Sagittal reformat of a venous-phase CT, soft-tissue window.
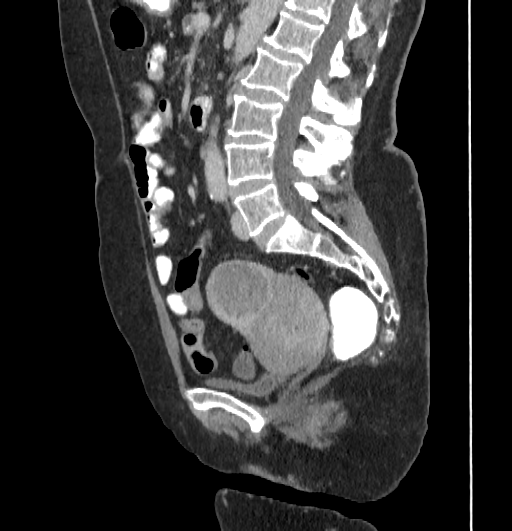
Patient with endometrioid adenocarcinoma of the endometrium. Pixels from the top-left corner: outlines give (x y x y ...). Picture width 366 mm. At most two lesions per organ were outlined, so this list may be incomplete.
- Uterus (wall and tumor together): 9.8 × 6.5 cm; outline (226 260 252 260 308 285 319 298 325 311 328 326 326 345 296 373 272 375 256 358 245 338 209 307 206 283 214 267)